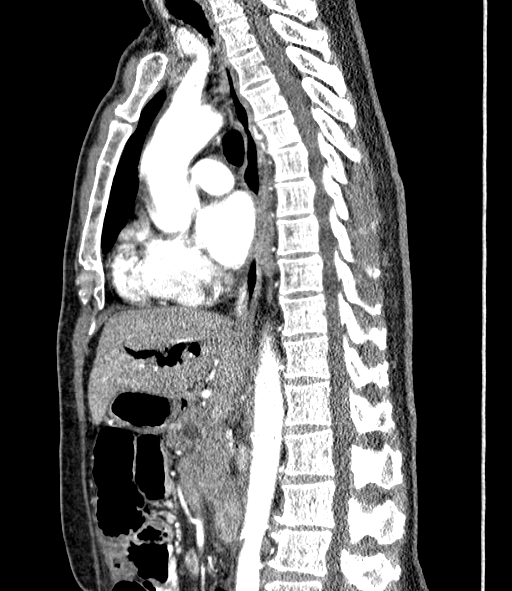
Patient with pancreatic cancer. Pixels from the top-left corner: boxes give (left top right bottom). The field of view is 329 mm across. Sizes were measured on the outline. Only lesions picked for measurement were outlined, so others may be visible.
[{"finding": "tumor in the pancreas", "details": "3.6 × 3.1 cm", "box": "(183 445 238 492)"}]
Contrast-enhanced CT, sagittal reformat, soft-tissue window.